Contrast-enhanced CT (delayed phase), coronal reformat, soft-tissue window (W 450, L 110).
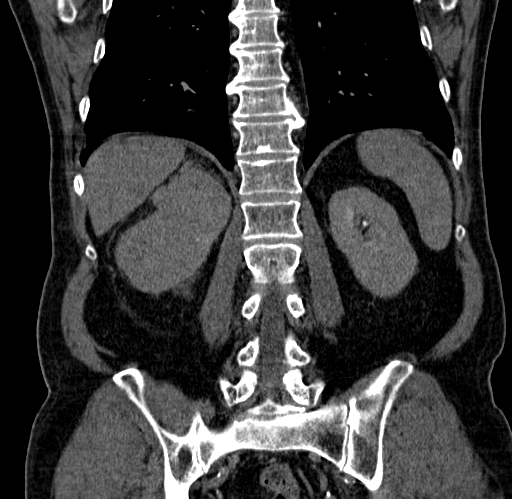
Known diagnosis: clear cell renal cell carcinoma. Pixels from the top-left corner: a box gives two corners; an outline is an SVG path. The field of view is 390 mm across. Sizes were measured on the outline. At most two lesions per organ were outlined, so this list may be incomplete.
Right renal mass (no. 1): 69 × 66 mm, mean 60 HU; outline M158 206H172L173 212L187 219L186 230L195 235L205 259L192 275L162 293L144 292L131 284L118 263V239L130 226L152 214Z. The picture shows a right renal mass (no. 2) (part 1 of 2), 60 mm in long axis, about 60 HU; outline M195 164H199L194 167L207 171L219 181L231 201L226 224L212 238L199 237L186 227L190 226L188 225V219L174 212V206L157 205L154 200L158 188L169 183L181 169Z. A right renal mass (no. 2) (part 2 of 2) is seen (5 × 2 mm); box x1=192 y1=160 x2=197 y2=162.